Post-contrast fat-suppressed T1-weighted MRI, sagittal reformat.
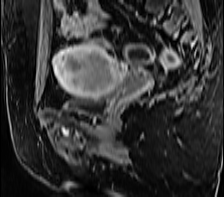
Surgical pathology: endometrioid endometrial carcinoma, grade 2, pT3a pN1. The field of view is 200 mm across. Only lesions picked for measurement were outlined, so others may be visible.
The picture shows the uterus (wall and tumor together), 6.2 × 5.0 cm.